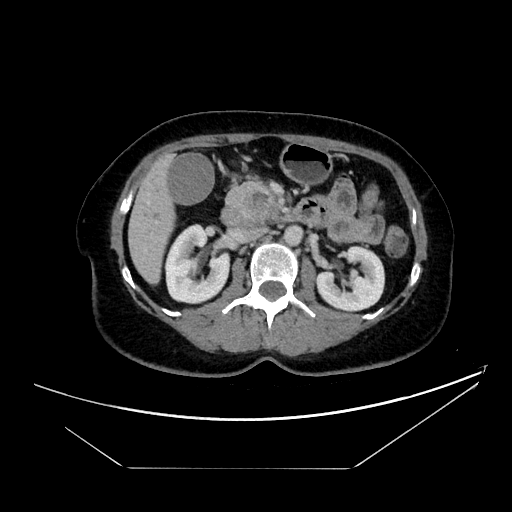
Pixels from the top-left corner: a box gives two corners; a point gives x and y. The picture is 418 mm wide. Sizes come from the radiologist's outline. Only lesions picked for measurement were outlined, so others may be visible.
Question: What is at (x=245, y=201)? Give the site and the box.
Answer: Tumor in the head of the pancreas, 3.7 × 3.0 cm; box x1=227 y1=182 x2=271 y2=217.
Pathology of the tumor in the head of the pancreas: ductal adenocarcinoma of the pancreas.
Contrast-enhanced CT (venous phase), axial slice, soft-tissue window.